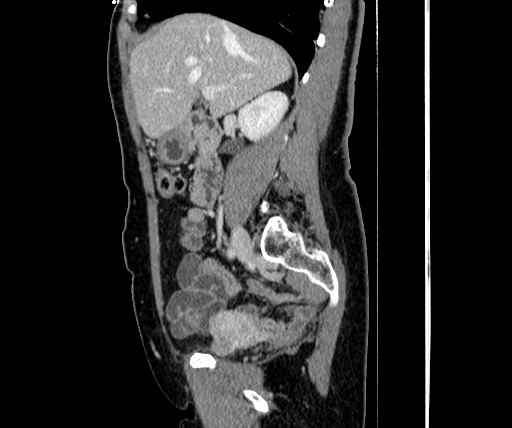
Sagittal reformat of a contrast-enhanced CT (venous phase), soft-tissue window (W 350, L 50).
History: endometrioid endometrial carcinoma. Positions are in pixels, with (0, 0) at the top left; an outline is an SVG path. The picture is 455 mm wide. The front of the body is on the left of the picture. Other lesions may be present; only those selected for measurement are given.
The uterus with the tumor inside it is seen (56 × 41 mm, about 100 HU); outline M221 311L245 312L254 315L261 331L270 335L249 347L237 348L223 356L211 350L214 339L209 324L213 314Z.